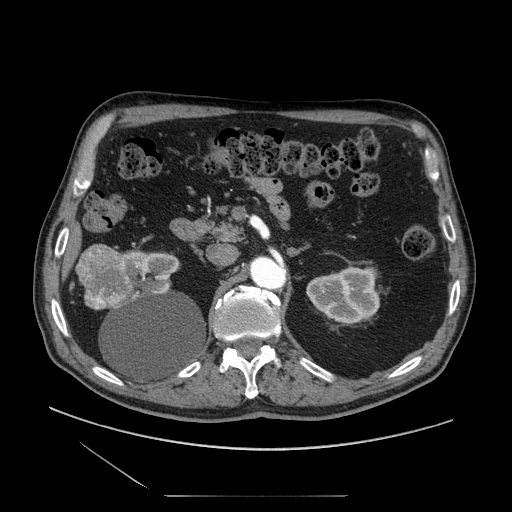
Picture 1: Axial slice of an arterial-phase CT, soft-tissue window (W 400, L 50).
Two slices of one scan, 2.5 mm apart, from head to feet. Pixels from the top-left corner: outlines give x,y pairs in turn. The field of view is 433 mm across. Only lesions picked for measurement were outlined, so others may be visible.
[{"finding": "right renal mass", "details": "57 mm in long axis", "outline": "(99,243,123,254,131,287,129,294,114,306,94,309,83,301,84,286,75,269,81,253)"}]
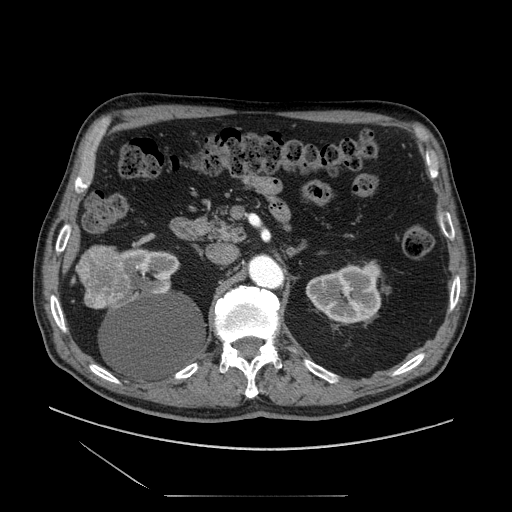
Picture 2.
[{"finding": "right renal mass", "details": "54 × 44 mm", "outline": "(96,245,105,246,122,256,130,283,129,291,123,299,100,308,85,304,85,288,77,268,82,253)"}]
Pathology of the right renal mass: clear cell RCC.